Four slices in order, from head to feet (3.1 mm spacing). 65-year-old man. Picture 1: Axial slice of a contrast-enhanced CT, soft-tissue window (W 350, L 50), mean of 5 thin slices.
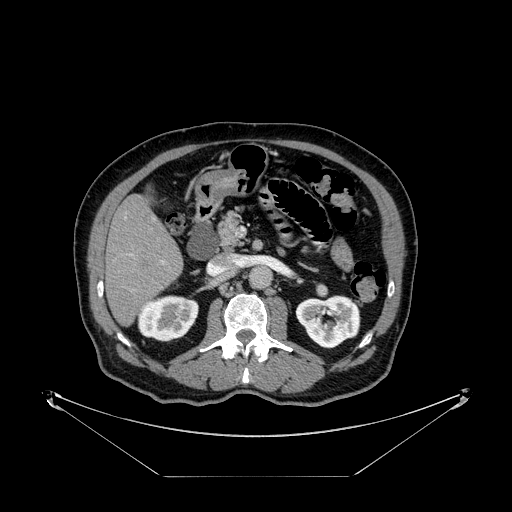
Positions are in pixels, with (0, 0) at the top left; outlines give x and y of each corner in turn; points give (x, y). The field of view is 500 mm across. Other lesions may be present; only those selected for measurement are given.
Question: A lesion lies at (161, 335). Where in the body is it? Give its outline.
Answer: Outer part of the right renal mass, 17 × 10 mm; <outline>168 330 170 331 171 336 168 340 160 340 156 339 154 334 158 331</outline>.
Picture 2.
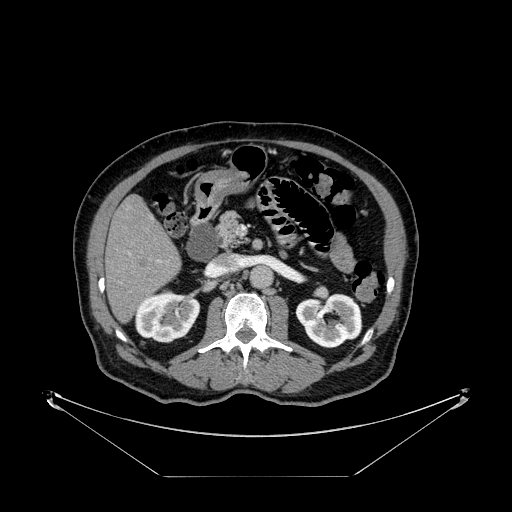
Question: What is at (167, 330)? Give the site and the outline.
Answer: Outer part of the right renal mass, 21 mm in long axis; <outline>165 326 169 327 173 331 173 338 171 341 159 341 153 338 153 332 157 328</outline>.
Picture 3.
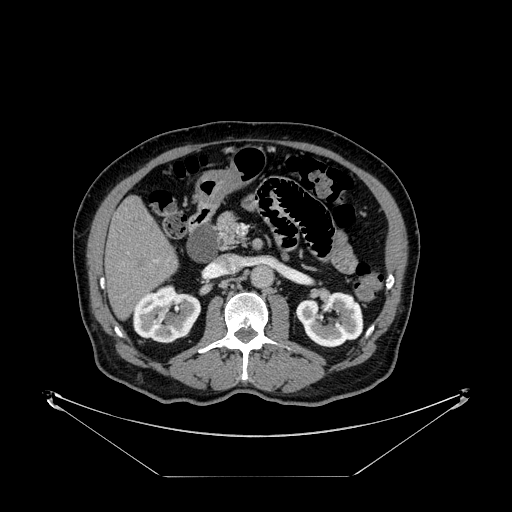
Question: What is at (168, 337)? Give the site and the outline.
Answer: Edge of the right renal mass, 25 × 17 mm; <outline>157 325 169 325 175 330 176 337 171 341 158 341 152 338 152 329</outline>.
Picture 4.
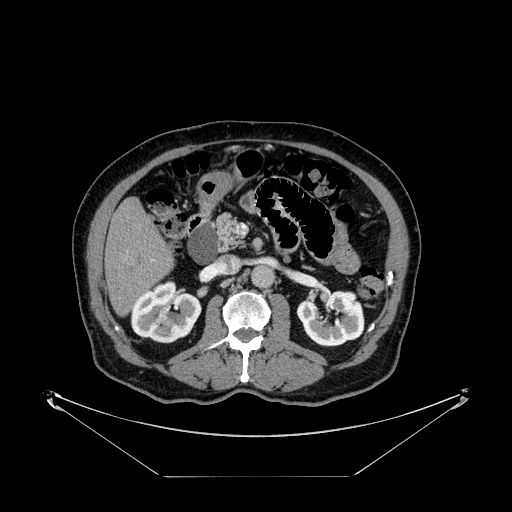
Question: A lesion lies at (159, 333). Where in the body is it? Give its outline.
Answer: Right renal mass, 30 × 27 mm, averaging 115 HU; <outline>159 314 164 315 178 328 180 333 176 339 165 342 155 340 150 336 150 328</outline>.
Pathology of the right renal mass: clear cell RCC.